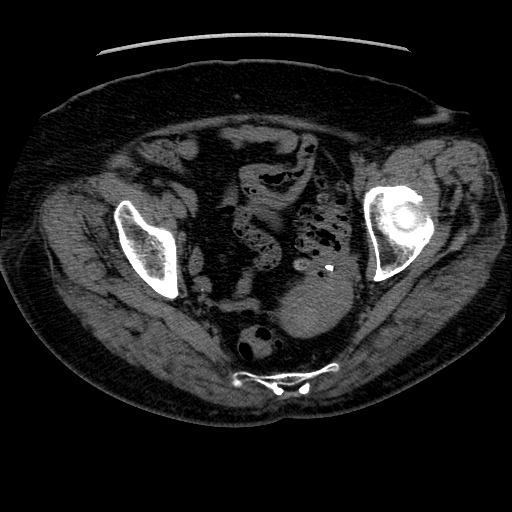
Axial slice of a CT, soft-tissue window (W 400, L 90).
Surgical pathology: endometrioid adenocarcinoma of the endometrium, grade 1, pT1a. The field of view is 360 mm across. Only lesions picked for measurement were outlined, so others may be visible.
- Endometrial mass: 28 × 27 mm, averaging 50 HU